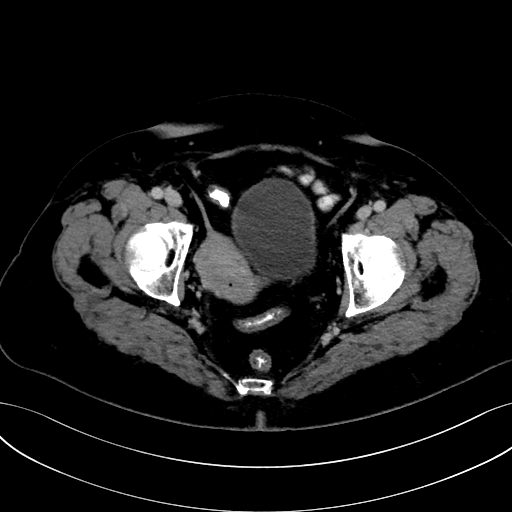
Picture 1: Axial slice of a venous-phase CT, soft-tissue window, mean of 3 thin slices.
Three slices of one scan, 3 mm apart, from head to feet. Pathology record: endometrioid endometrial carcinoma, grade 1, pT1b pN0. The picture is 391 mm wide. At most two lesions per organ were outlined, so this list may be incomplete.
The picture shows the uterus (wall and tumor together), 6.3 × 4.0 cm.
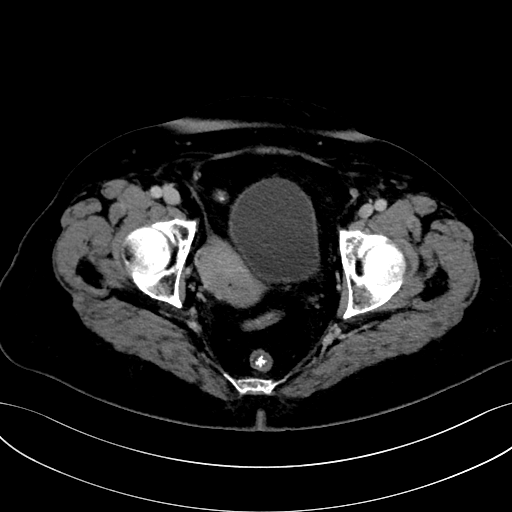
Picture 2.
Uterus (wall and tumor together): 6.3 cm in long axis.
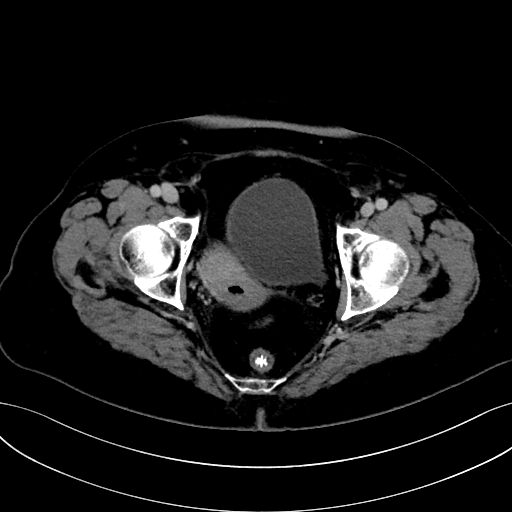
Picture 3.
The picture shows the uterus (wall and tumor together), 6.3 × 3.6 cm.